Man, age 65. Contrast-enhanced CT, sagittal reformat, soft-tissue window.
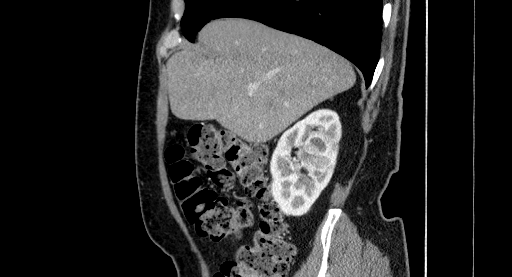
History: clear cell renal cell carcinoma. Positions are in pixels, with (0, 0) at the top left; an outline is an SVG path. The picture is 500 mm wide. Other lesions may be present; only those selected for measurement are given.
Measured lesion:
- Right renal mass: 5.5 × 3.9 cm; outline M337 119L340 124V136L335 165L332 172H319L297 156L298 151L302 148L311 132L323 128Z